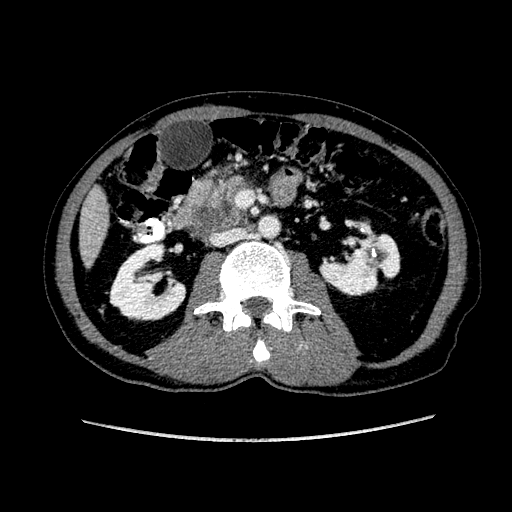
Picture 1: Axial slice of a contrast-enhanced CT (venous phase), soft-tissue window (W 300, L 70).
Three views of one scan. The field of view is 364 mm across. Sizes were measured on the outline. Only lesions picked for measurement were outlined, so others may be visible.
Selected for measurement: A mass in the pancreas is seen (45 mm in long axis, averaging 55 HU).
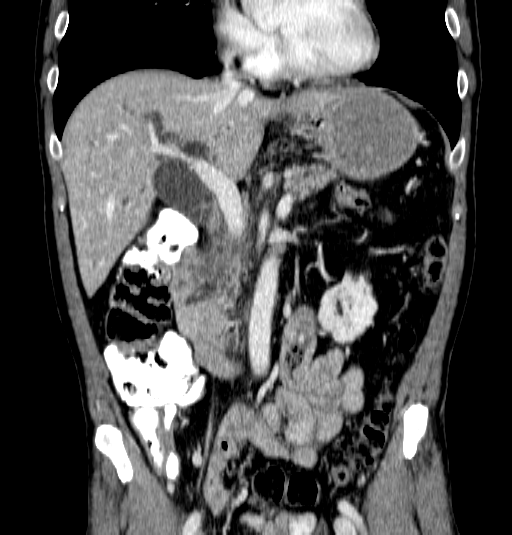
Picture 2: Coronal reformat of a venous-phase CT, soft-tissue window (W 300, L 70).
Mass in the pancreas: 49 mm in long axis, mean 60 HU.
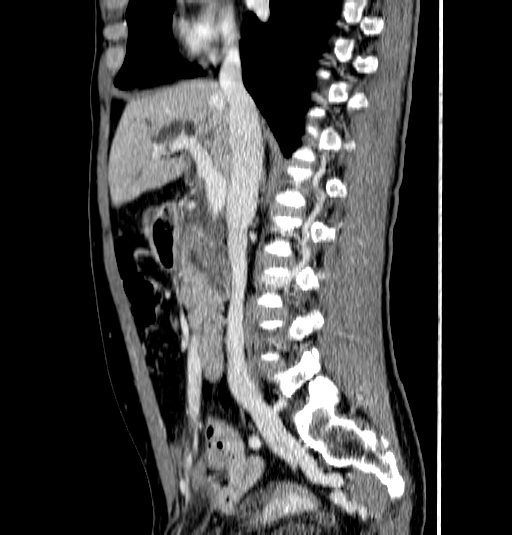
Picture 3: Contrast-enhanced CT (venous phase), sagittal reformat, soft-tissue window (W 300, L 70).
The picture shows the edge of the pancreatic mass, 6 × 3 mm. The picture shows a mass in the pancreas, 41 mm in long axis, about 55 HU.
Whole mass in the pancreas: 45 × 22 mm across and 40 mm from top to bottom; volume about 14 mL.